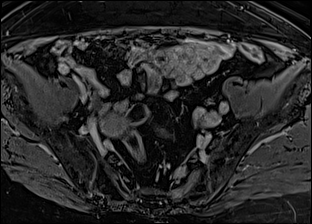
Post-contrast fat-suppressed T1-weighted MRI, axial slice.
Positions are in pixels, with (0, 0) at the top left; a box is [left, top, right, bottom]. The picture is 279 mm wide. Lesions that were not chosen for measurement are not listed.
[{"finding": "outer part of the uterus", "details": "27 × 19 mm", "box": "[100, 117, 129, 137]"}]